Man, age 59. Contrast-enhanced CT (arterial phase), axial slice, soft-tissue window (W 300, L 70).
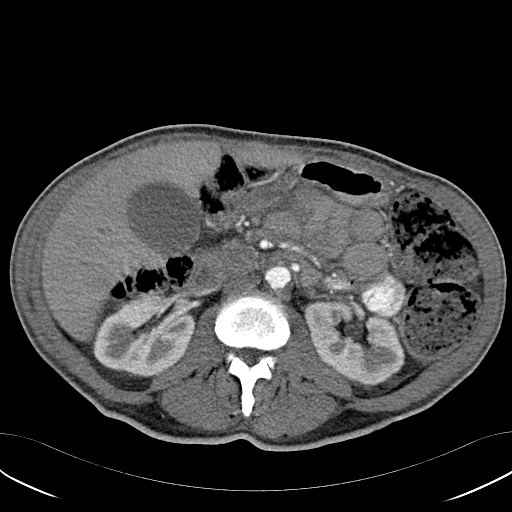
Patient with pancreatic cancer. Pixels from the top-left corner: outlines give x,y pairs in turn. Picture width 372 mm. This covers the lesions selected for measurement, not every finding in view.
- Mass in the pancreas: 28 mm in long axis, averaging 50 HU; outline (228,242,242,242,248,244,253,249,253,261,248,266,230,267,219,253,218,246,222,243)